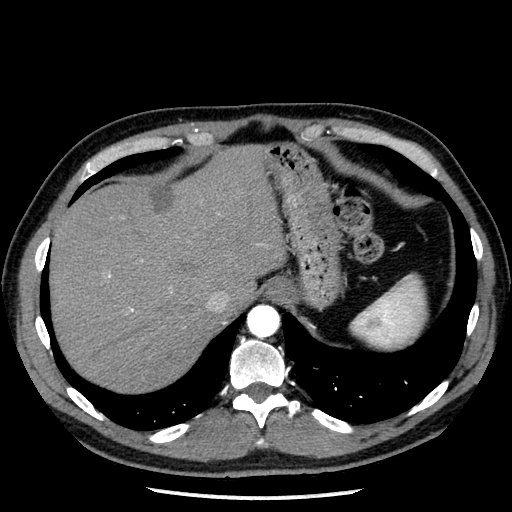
TECHNIQUE: Axial slice of an arterial-phase CT, soft-tissue window (W 360, L 60).
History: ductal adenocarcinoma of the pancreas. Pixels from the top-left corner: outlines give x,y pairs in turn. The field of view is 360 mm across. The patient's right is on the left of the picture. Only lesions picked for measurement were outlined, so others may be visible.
FINDINGS: Hepatic lesion: 2.2 cm in long axis; outline (156,183,169,186,173,191,173,202,171,207,165,212,157,213,153,210,149,197,149,189,151,185).